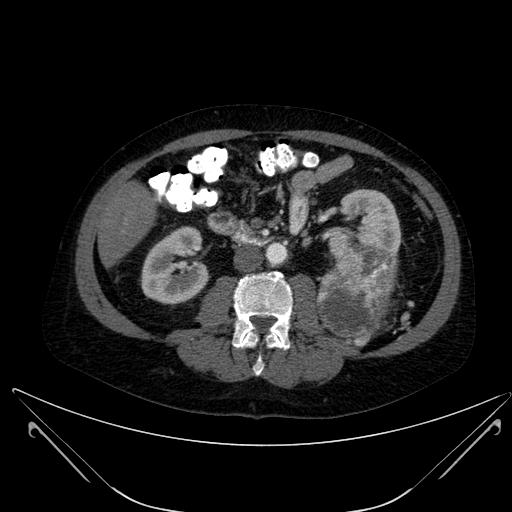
TECHNIQUE: Axial slice of a contrast-enhanced CT, soft-tissue window (W 450, L 110), mean of 3 thin slices.
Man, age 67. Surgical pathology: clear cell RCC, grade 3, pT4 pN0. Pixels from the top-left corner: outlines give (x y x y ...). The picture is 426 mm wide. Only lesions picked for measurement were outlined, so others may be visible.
FINDINGS: The picture shows a mass in the left kidney, 83 × 62 mm, about 75 HU; outline (356 245 373 245 388 249 395 253 397 260 397 274 387 313 377 331 365 338 346 337 333 332 320 317 317 306 317 296 323 277 348 249).